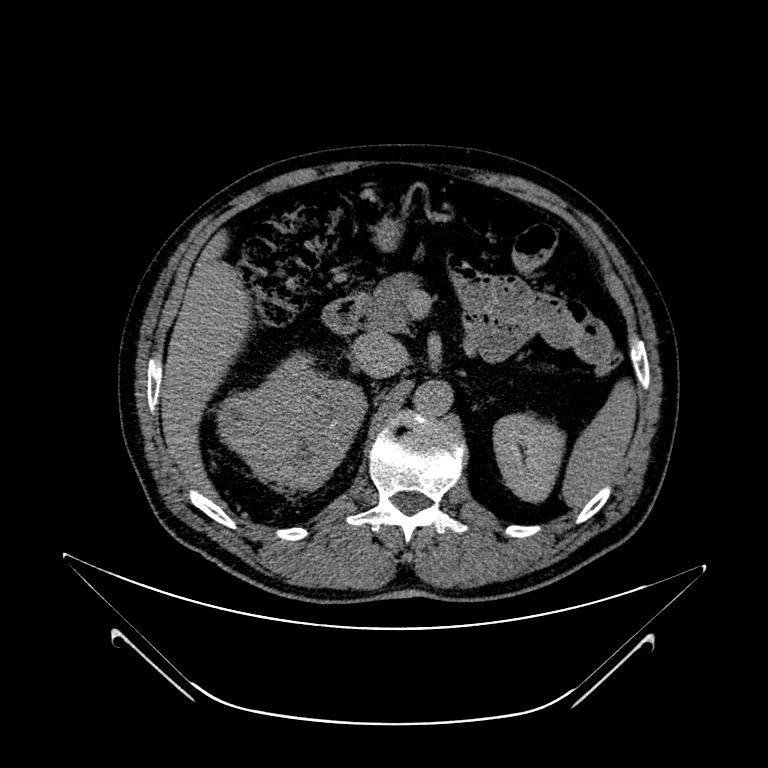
Contrast-enhanced CT (delayed phase), axial slice, soft-tissue window (W 300, L 70), mean of 3 thin slices.
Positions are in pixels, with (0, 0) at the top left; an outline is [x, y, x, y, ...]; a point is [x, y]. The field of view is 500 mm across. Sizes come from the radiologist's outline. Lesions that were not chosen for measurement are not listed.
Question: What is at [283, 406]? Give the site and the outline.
Answer: Outlined region in the right kidney, 9.9 × 9.0 cm, about 55 HU; outline [294, 354, 306, 355, 314, 372, 328, 381, 348, 381, 357, 385, 366, 400, 364, 416, 346, 452, 321, 485, 302, 493, 282, 491, 255, 474, 237, 452, 223, 441, 215, 414, 217, 405, 234, 392, 250, 391, 262, 385, 282, 360].